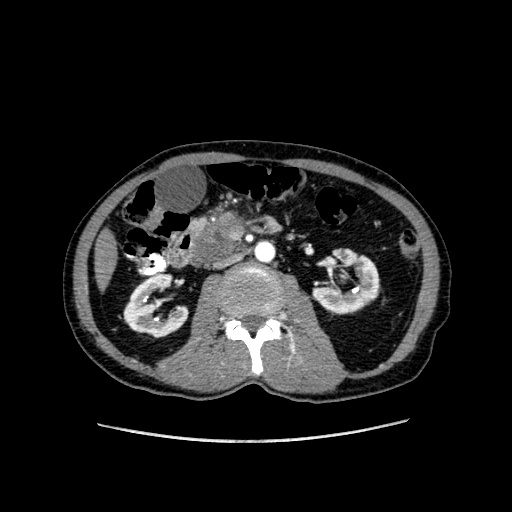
Picture 1: Axial slice of an arterial-phase CT, soft-tissue window.
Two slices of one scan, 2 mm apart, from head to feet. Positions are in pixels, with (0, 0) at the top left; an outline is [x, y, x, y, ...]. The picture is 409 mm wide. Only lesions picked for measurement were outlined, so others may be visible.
- Pancreatic mass: 39 × 20 mm; outline [202, 239, 209, 239, 219, 243, 225, 240, 231, 240, 238, 243, 240, 246, 239, 251, 223, 259, 217, 259, 201, 265, 196, 263, 194, 257, 196, 246]
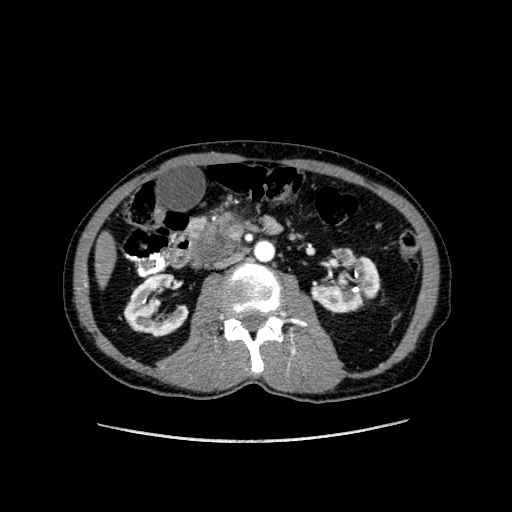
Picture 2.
- Pancreatic mass: 39 × 21 mm; outline [216, 234, 223, 235, 234, 243, 234, 247, 227, 258, 215, 261, 203, 267, 192, 267, 190, 258, 192, 249, 197, 243, 209, 240]